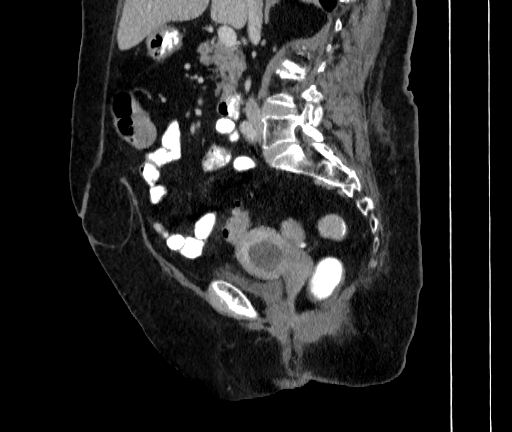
Venous-phase CT, sagittal reformat, soft-tissue window (W 360, L 60).
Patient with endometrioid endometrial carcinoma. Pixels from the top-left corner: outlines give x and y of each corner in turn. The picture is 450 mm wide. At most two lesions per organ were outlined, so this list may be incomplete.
Uterus (wall and tumor together): 72 mm in long axis, mean 60 HU; <outline>253 227 273 227 285 241 306 251 313 261 311 274 293 293 286 293 285 284 282 281 253 276 238 263 235 255 238 239 251 231</outline>.